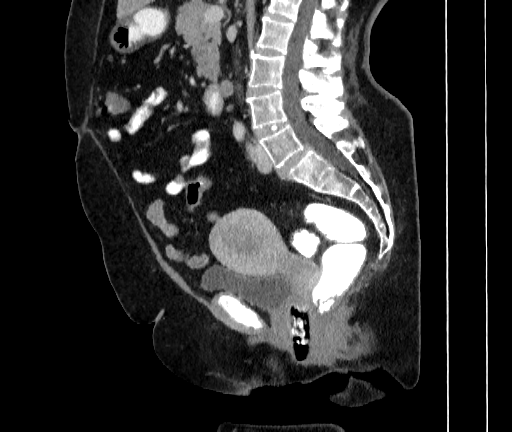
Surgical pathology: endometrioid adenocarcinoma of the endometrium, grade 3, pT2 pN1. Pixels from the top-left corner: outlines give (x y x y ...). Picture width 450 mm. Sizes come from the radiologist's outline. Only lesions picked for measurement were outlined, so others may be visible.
Para-aortic lymph node: 16 × 12 mm, averaging 60 HU; outline (225 79 231 82 233 89 232 93 229 96 224 96 222 92 219 88 221 82). The tumor-bearing uterus is seen (104 mm in long axis, averaging 90 HU); outline (239 208 252 208 265 215 277 229 288 250 309 258 318 267 320 274 314 277 316 279 307 296 292 296 291 287 283 281 282 276 250 276 222 265 213 255 208 236 215 222 223 215).
Sagittal reformat of a contrast-enhanced CT (venous phase), soft-tissue window (W 350, L 50).